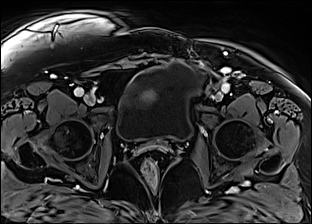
Post-contrast fat-suppressed T1-weighted MRI, axial slice.
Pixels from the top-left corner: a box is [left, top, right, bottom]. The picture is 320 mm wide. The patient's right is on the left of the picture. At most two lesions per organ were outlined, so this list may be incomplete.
- Edge of the uterus: 1.9 × 1.6 cm; box [139, 89, 156, 104]